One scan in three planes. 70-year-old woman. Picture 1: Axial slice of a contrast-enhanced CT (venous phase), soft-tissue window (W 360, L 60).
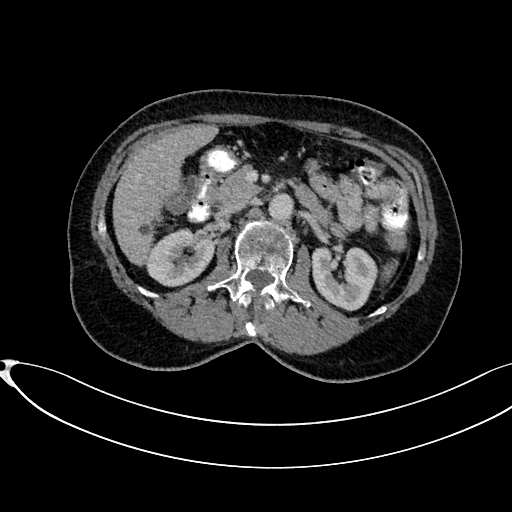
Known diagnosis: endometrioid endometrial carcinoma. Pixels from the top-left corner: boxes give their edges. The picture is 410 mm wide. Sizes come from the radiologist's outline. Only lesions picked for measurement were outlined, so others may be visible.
A hepatic lesion is seen (12 × 11 mm, about 10 HU); box (left=138, top=222, right=151, bottom=236).
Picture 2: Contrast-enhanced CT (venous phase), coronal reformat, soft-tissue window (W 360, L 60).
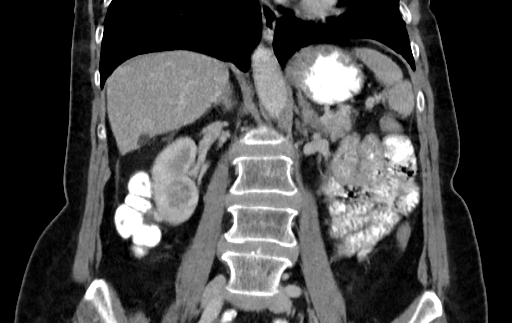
Hepatic lesion: 13 mm in long axis, mean −5 HU; box (left=137, top=133, right=151, bottom=145).
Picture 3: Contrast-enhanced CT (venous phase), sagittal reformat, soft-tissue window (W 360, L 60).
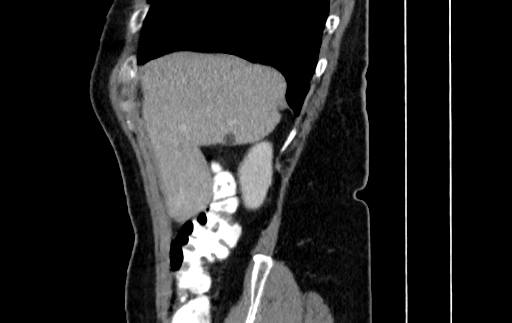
A hepatic lesion is seen (12 mm in long axis, averaging 5 HU); box (left=222, top=133, right=235, bottom=145).
In three dimensions the hepatic lesion is 12 × 11 × 10 mm (long axis, short axis, height), with a volume near 0.7 mL.